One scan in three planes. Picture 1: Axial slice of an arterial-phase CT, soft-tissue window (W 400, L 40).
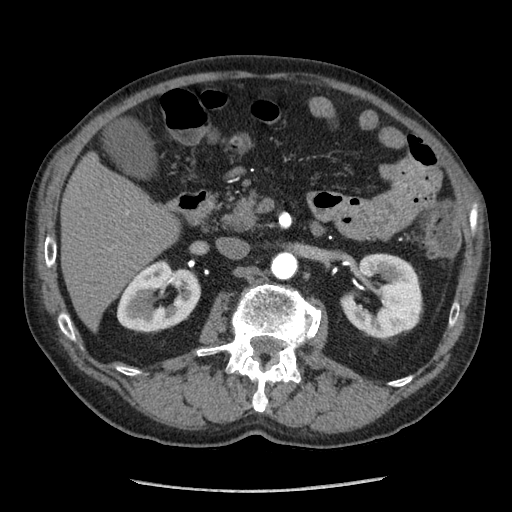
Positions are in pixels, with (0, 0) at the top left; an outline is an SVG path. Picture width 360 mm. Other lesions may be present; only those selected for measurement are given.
- Mass in the pancreas: 3.0 × 1.9 cm, averaging 25 HU; outline M250 197L254 198V204L251 211L257 217V220L253 227L245 231H236L226 229L221 226V221L223 216L233 211L234 206L242 198Z
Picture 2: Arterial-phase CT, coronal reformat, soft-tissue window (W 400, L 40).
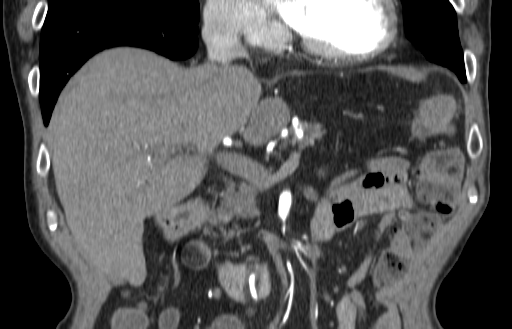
- Mass in the pancreas: 3.1 × 2.3 cm, averaging 25 HU; outline M225 187H249L254 189L257 194V216L252 218H235L236 212L234 208L221 202L225 196Z
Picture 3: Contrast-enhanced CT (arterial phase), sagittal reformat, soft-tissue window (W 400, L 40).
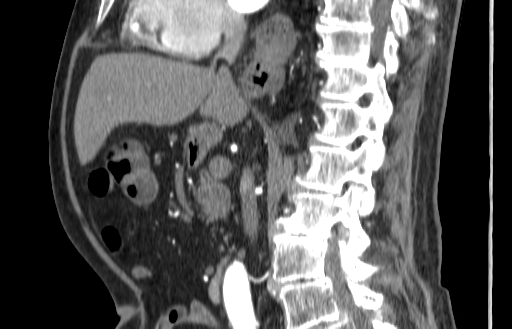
- Mass in the pancreas: 2.7 × 2.3 cm, about 30 HU; outline M205 187H226L229 191L231 204L226 215V218H209L207 215L203 211L197 201L199 197H204L206 194L204 189Z
In three dimensions the mass in the pancreas is 3.0 × 1.9 cm across and 2.2 cm from top to bottom, with a volume near 6.9 mL.
The mass in the pancreas proved to be pancreatic ductal adenocarcinoma.